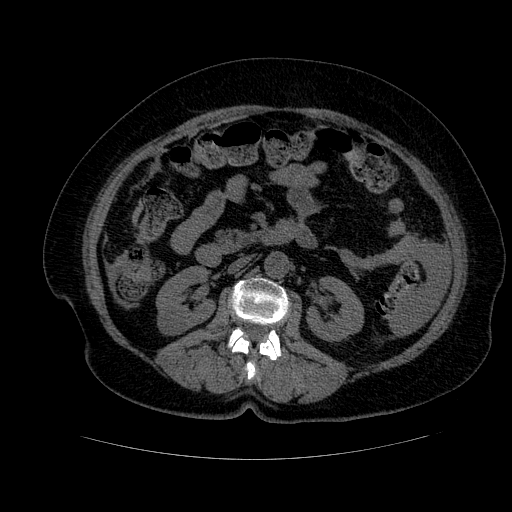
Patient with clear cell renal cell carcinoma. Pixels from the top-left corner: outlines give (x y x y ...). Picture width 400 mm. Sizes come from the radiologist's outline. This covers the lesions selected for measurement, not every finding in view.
[{"finding": "outlined region in the right kidney", "outline": "(180 309 183 314 184 327 167 333 161 332 158 321 162 310)"}]
Axial slice of a CT without IV contrast, soft-tissue window.